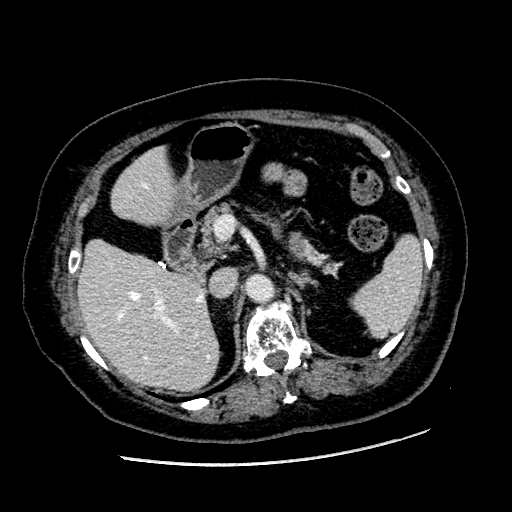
Picture 1: Axial slice of a contrast-enhanced CT (venous phase), soft-tissue window.
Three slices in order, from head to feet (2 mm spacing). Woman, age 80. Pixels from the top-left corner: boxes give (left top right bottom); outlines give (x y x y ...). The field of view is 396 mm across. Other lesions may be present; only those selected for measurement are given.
FINDINGS:
1. Mass in the pancreas (part 1 of 2): 1.5 cm in long axis; outline (273 222 278 223 282 229 283 234 280 240 276 240 273 237 272 224).
2. The picture shows a mass in the pancreas (part 2 of 2), 2.2 × 1.1 cm; outline (292 231 298 231 302 238 304 253 302 257 295 256 290 246 289 236).
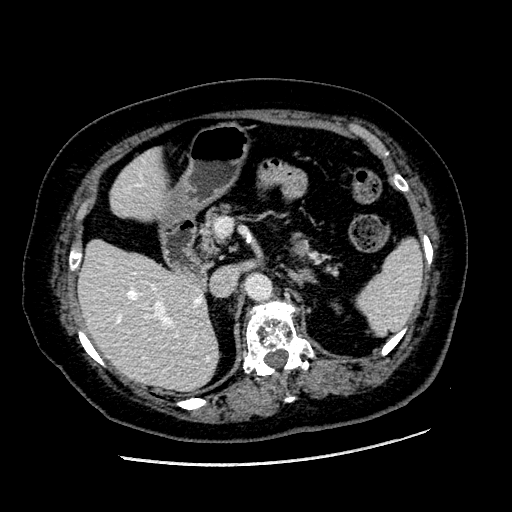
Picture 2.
FINDINGS: The outer part of the mass in the pancreas is seen (1.9 × 1.1 cm); outline (296 233 302 235 305 244 305 252 302 256 296 254 292 246 292 237).
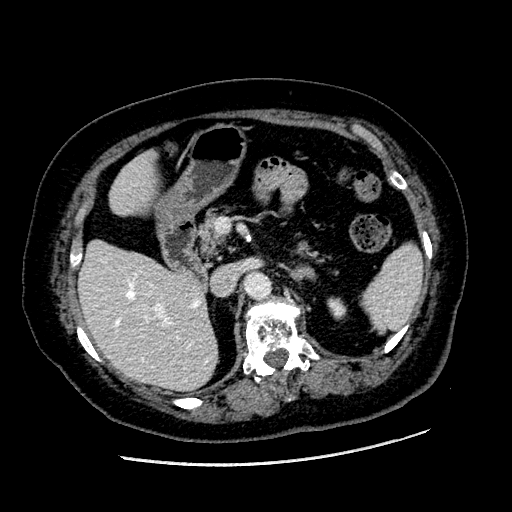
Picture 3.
FINDINGS: The edge of the mass in the pancreas is seen (0.9 cm in long axis); box (297 241 305 251).